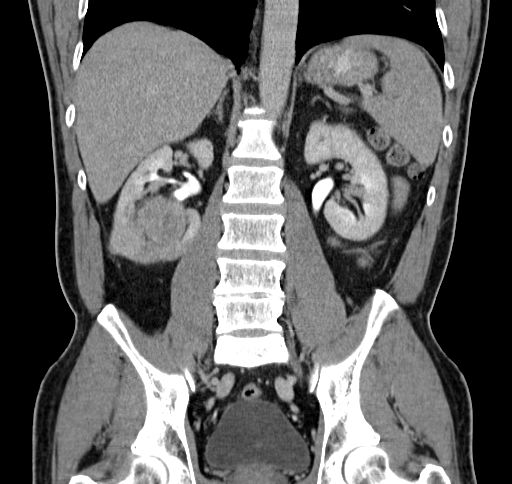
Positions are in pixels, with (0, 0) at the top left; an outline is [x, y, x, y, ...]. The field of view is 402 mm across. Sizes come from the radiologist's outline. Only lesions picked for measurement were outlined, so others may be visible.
FINDINGS:
1. The picture shows the outlined region in the right kidney, outline [118, 225, 122, 225, 133, 231, 143, 242, 135, 250, 127, 252, 115, 252, 110, 249, 109, 243, 113, 228].
2. The outer part of the mass in the right kidney is seen (41 × 39 mm); outline [153, 197, 161, 197, 182, 203, 185, 225, 178, 240, 168, 244, 154, 242, 142, 229, 134, 224, 136, 213, 144, 201].
Contrast-enhanced CT (delayed phase), coronal reformat, soft-tissue window.